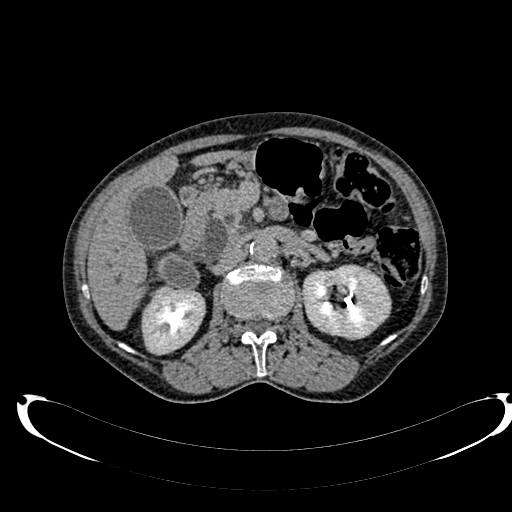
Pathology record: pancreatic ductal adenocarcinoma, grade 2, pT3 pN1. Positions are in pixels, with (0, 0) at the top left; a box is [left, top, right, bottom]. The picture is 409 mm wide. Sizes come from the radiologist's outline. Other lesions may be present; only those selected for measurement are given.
Selected for measurement:
- Mass in the head of the pancreas: 20 mm in long axis; box [216, 188, 237, 211]
Contrast-enhanced CT, axial slice, soft-tissue window.